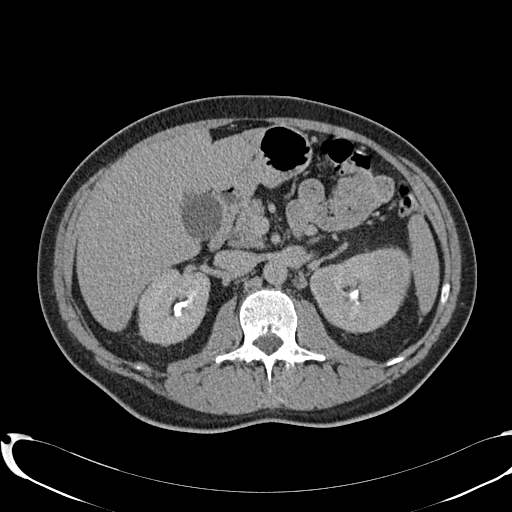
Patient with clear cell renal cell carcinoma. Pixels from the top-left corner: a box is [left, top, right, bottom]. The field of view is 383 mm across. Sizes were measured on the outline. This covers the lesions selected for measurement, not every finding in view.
FINDINGS: The picture shows a retroperitoneal lymph node, 0.9 cm in short axis, mean 45 HU; box [295, 275, 306, 288].
Axial slice of a delayed-phase CT, soft-tissue window (W 400, L 40), mean of 3 thin slices.